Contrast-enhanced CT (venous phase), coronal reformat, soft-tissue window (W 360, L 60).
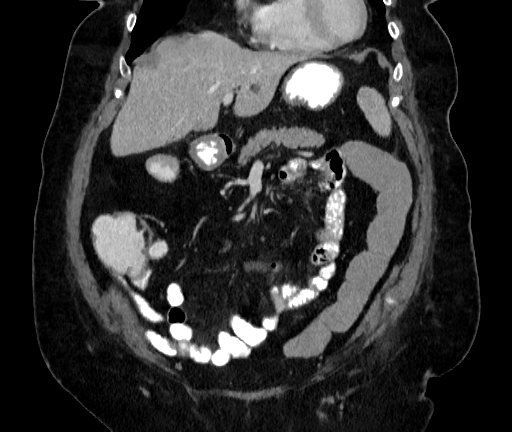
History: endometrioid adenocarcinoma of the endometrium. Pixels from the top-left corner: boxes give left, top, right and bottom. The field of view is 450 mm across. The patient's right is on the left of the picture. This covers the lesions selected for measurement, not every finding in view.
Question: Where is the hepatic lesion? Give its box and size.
Answer: <box>248 84 259 93</box>, 1.1 cm in long axis, about 20 HU.